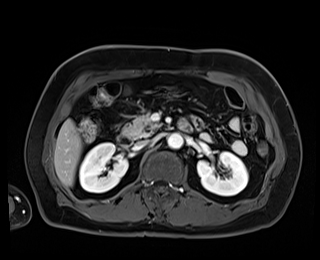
Picture 1: Post-contrast fat-suppressed T1-weighted MRI, axial slice. 400 mm wide.
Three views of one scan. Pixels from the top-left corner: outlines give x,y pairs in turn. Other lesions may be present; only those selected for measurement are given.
A mass in the pancreas is seen (1.7 × 1.2 cm); outline (146,125,157,127,154,134,150,134,144,130).
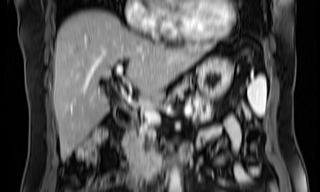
Picture 2: Post-contrast fat-suppressed T1-weighted MRI, coronal reformat. 400 mm wide.
Mass in the pancreas: 2.6 × 2.1 cm; outline (145,134,152,134,151,143,156,144,158,149,150,149,148,153,145,153,143,149,145,144,143,142,146,139).
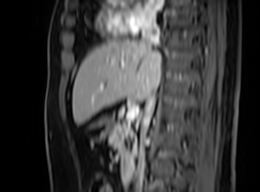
Picture 3: Post-contrast fat-suppressed T1-weighted MRI, sagittal reformat. 325 mm wide.
A mass in the pancreas is seen (2.6 × 1.0 cm); outline (128,134,133,134,135,141,132,144,131,153,128,153,127,150,125,148,125,146,128,143).
Over the whole scan the mass in the pancreas measures 2.0 × 1.2 cm across and 2.5 cm from top to bottom, about 2.2 mL.